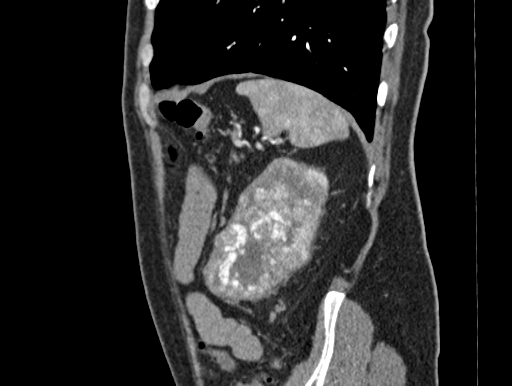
TECHNIQUE: Sagittal reformat of a contrast-enhanced CT (arterial phase), soft-tissue window.
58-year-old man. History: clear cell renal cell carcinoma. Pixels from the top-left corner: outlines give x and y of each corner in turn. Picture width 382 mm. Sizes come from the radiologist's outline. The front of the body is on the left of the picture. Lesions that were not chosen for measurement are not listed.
FINDINGS: The outlined region in the left kidney is seen (121 mm in long axis); <outline>287 157 311 166 325 185 325 192 323 197 324 203 320 207 323 215 314 235 314 243 308 259 302 266 289 272 287 283 268 298 250 301 256 303 236 305 217 298 208 286 203 271 205 265 209 263 208 257 212 251 214 237 227 227 231 212 241 192 275 158</outline>.